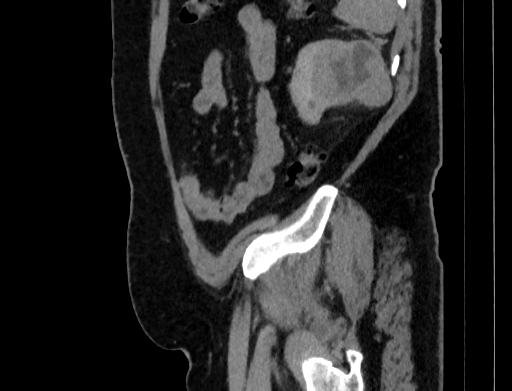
TECHNIQUE: Sagittal reformat of a delayed-phase CT, soft-tissue window (W 350, L 50).
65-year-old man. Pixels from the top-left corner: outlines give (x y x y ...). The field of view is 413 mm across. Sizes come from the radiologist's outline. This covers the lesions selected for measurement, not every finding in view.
FINDINGS: A left renal mass is seen (82 × 60 mm); outline (325 39 339 39 346 42 361 39 375 43 391 83 390 96 386 103 379 106 364 105 356 100 340 105 318 105 308 93 297 59 299 51).
IMPRESSION: Pathology of the left renal mass: clear cell RCC.